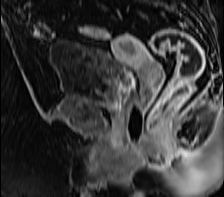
Post-contrast fat-suppressed T1-weighted MRI, sagittal reformat.
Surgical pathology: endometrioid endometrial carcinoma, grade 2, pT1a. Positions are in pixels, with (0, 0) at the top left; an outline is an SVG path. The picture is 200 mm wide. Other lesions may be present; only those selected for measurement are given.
- Uterus with the tumor inside it: 62 × 29 mm; outline M120 34L135 36L161 65L163 77L155 93H140V83L133 68L116 59L110 43Z